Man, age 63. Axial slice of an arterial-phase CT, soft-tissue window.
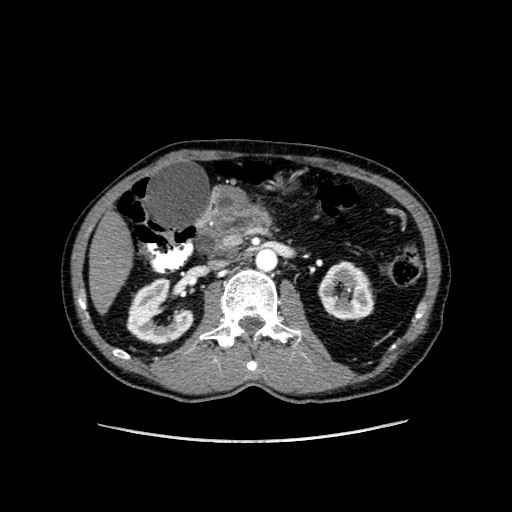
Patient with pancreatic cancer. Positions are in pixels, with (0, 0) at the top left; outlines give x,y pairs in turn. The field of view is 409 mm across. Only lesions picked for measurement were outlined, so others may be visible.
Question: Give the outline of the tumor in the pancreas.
Answer: Outline (220,184,233,185,244,191,247,198,247,207,241,215,232,219,222,219,215,214,216,189), 3.0 × 2.9 cm.